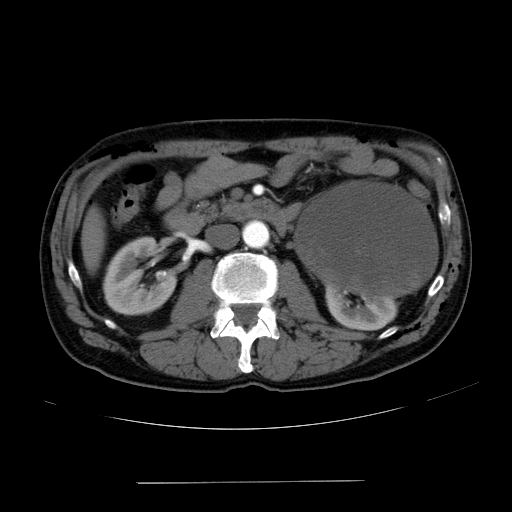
Picture 1: Contrast-enhanced CT, axial slice, soft-tissue window (W 400, L 90).
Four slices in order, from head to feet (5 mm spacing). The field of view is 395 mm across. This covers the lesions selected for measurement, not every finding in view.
FINDINGS: The picture shows a left renal lesion, 11.3 × 8.7 cm, mean 30 HU.
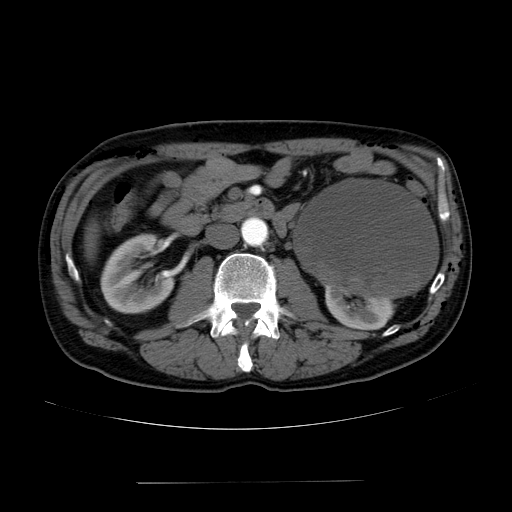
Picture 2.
FINDINGS: A left renal lesion is seen (11.3 × 8.9 cm, averaging 25 HU).
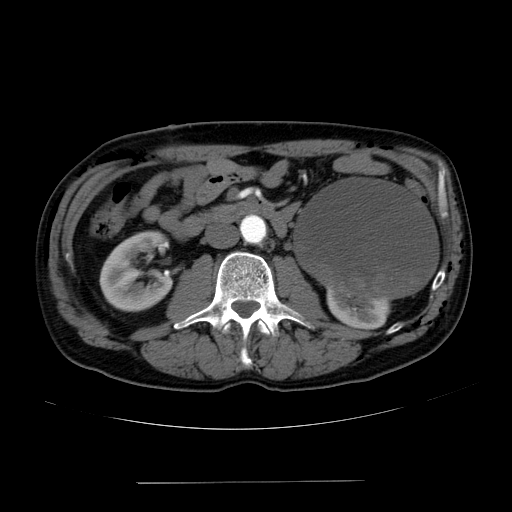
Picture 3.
FINDINGS: Left renal lesion: 11.4 × 9.1 cm, mean 25 HU.
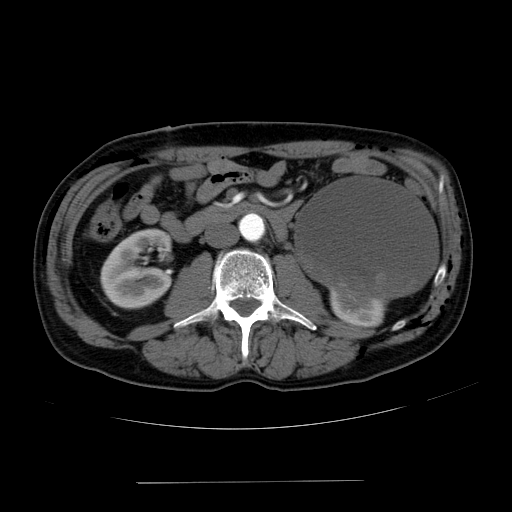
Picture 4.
FINDINGS: The picture shows a left renal lesion, 11.4 × 9.1 cm, about 25 HU.